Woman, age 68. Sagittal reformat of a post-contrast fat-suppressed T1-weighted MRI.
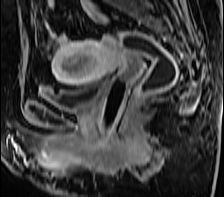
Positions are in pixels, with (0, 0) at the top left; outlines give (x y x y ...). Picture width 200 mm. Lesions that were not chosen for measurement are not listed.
FINDINGS: Uterus with the tumor inside it: 60 × 42 mm; outline (77 40 94 40 116 52 114 57 117 61 112 65 113 68 92 84 61 84 52 71 51 63 57 52).
IMPRESSION: Tissue diagnosis of the tumor in the uterus: endometrioid endometrial carcinoma.